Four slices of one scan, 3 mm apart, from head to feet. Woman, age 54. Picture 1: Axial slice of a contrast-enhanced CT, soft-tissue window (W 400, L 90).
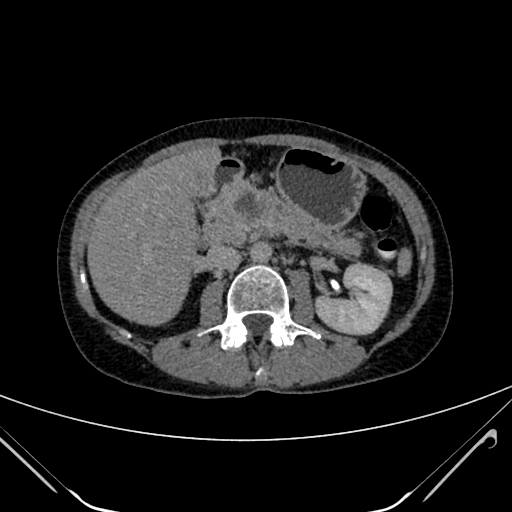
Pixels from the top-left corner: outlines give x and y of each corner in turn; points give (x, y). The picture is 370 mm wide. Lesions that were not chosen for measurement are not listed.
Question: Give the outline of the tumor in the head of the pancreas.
Answer: <outline>241 191 251 191 260 194 264 198 266 205 266 211 263 217 257 221 245 221 237 217 233 208 233 202 238 192</outline>, 26 × 22 mm, mean 40 HU.
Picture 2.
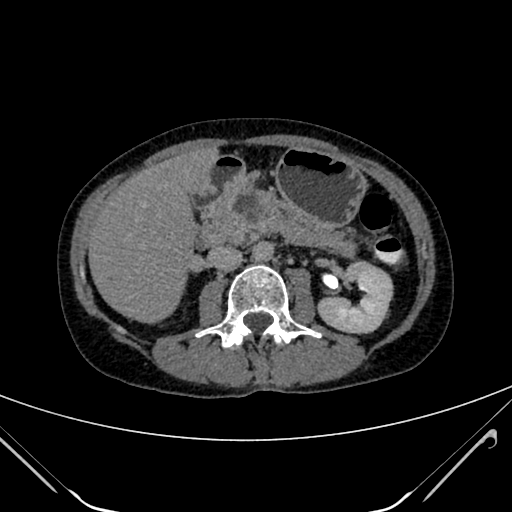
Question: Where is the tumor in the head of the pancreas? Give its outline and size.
Answer: <outline>245 188 254 188 262 191 266 195 268 202 268 209 265 218 258 222 250 223 243 221 234 215 232 208 232 201 236 192</outline>, 28 mm in long axis, mean 40 HU.
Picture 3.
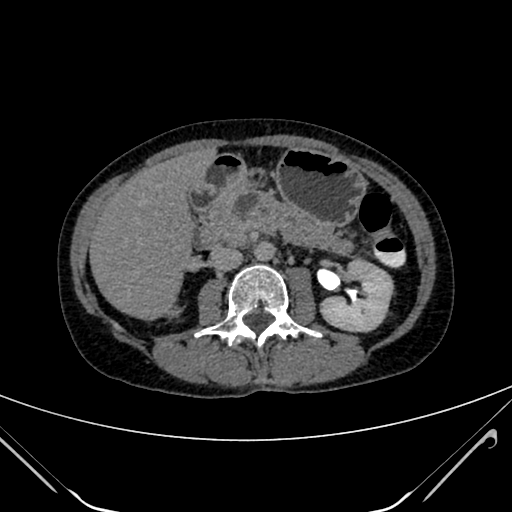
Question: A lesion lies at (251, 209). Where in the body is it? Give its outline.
Answer: Tumor in the head of the pancreas, 26 × 23 mm, averaging 40 HU; <outline>246 191 256 191 259 192 264 198 266 205 264 214 257 219 251 221 240 220 235 218 232 212 232 202 237 195</outline>.
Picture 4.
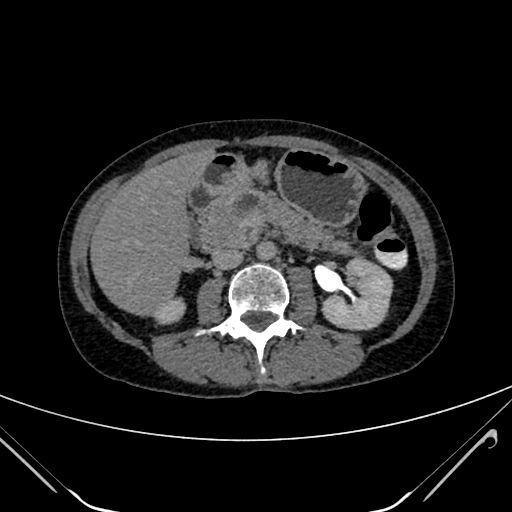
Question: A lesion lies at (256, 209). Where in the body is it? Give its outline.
Answer: Tumor in the head of the pancreas, 25 mm in long axis, about 45 HU; <outline>244 191 256 191 264 200 265 204 263 210 256 216 247 220 240 220 235 218 232 211 232 204 235 196</outline>.
Pathology of the tumor in the head of the pancreas: ductal adenocarcinoma of the pancreas.